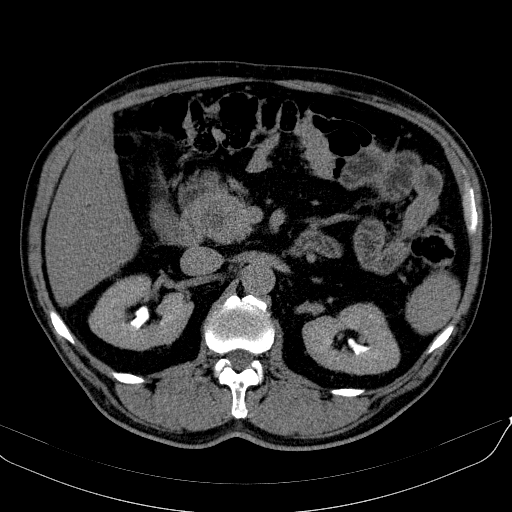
Picture 1: CT, axial slice, soft-tissue window (W 300, L 70).
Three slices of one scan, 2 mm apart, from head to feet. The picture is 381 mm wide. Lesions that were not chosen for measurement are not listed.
Measured lesion: The picture shows a pancreatic head mass, 2.4 × 2.0 cm, mean 35 HU.
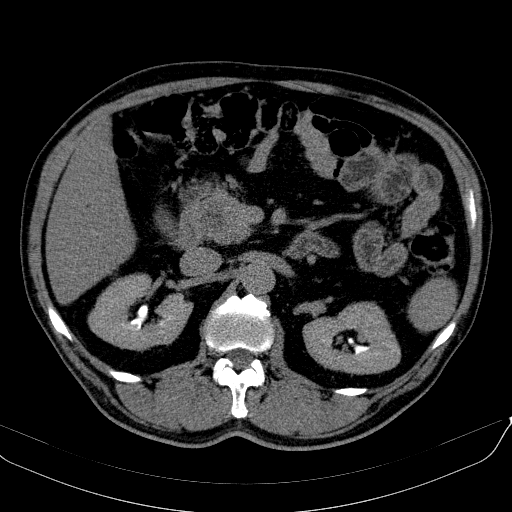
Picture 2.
A pancreatic head mass is seen (2.8 × 2.2 cm, mean 35 HU).
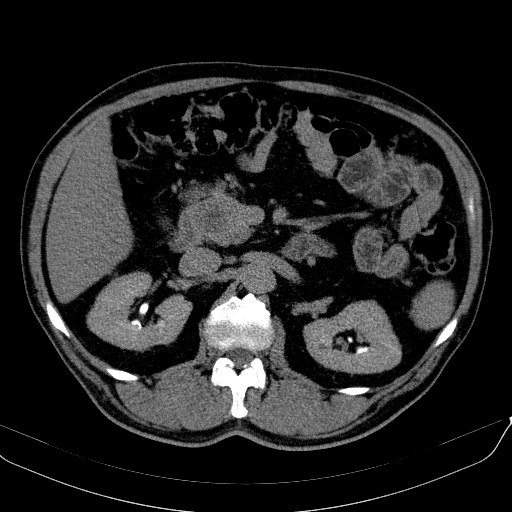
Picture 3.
The picture shows a pancreatic head mass, 3.2 cm in long axis, about 35 HU.
Tissue diagnosis of the pancreatic head mass: pancreatic ductal adenocarcinoma.